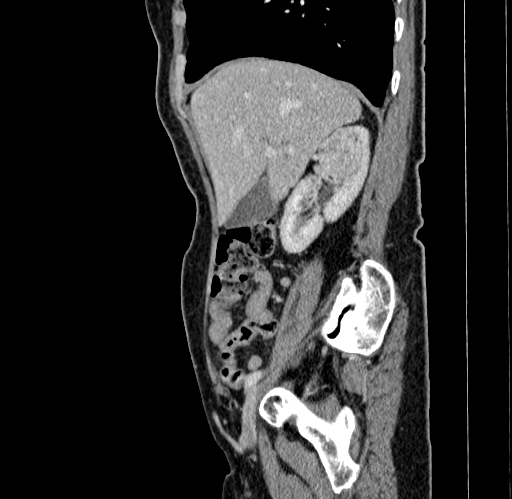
Contrast-enhanced CT (venous phase), sagittal reformat, soft-tissue window (W 350, L 50).
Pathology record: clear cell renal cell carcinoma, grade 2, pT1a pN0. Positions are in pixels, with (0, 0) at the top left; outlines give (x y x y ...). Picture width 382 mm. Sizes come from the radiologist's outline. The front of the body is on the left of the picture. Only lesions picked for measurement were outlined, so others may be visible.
[{"finding": "right renal mass", "details": "3.8 cm in long axis, averaging 105 HU", "outline": "(339 130 356 134 361 145 359 164 352 175 343 179 337 179 322 172 316 155 320 145 331 134)"}]